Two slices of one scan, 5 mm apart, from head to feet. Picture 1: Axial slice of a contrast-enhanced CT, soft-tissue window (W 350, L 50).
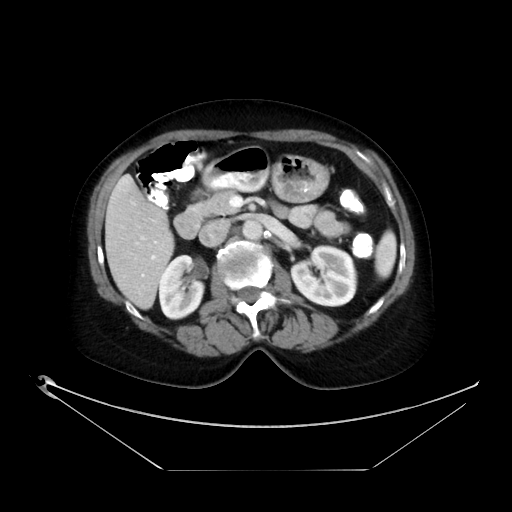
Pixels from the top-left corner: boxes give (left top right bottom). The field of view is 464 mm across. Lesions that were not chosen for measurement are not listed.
The edge of the retroperitoneal lymph node is seen (12 mm in short axis); box (229 225 242 236).
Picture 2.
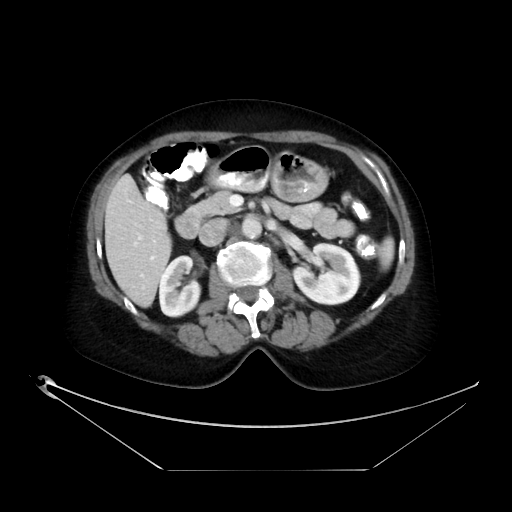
Retroperitoneal lymph node: 13 mm in short axis, about 25 HU; box (226 219 241 236).